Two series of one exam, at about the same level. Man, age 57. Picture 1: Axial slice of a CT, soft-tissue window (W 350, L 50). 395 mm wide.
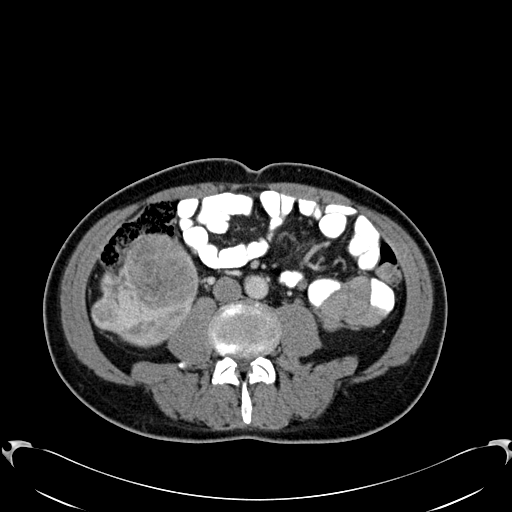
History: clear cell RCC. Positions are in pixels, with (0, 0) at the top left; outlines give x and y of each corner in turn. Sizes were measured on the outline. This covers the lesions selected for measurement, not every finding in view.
The picture shows the outlined region in the right kidney, <outline>102 299 111 299 117 302 120 311 121 318 118 326 112 328 105 328 94 323 91 316 91 311 93 305 97 301</outline>. Right renal mass: 62 × 50 mm, averaging 60 HU; <outline>164 235 184 251 192 267 195 283 194 294 187 303 172 309 150 307 136 294 129 278 126 260 129 248 139 238</outline>.
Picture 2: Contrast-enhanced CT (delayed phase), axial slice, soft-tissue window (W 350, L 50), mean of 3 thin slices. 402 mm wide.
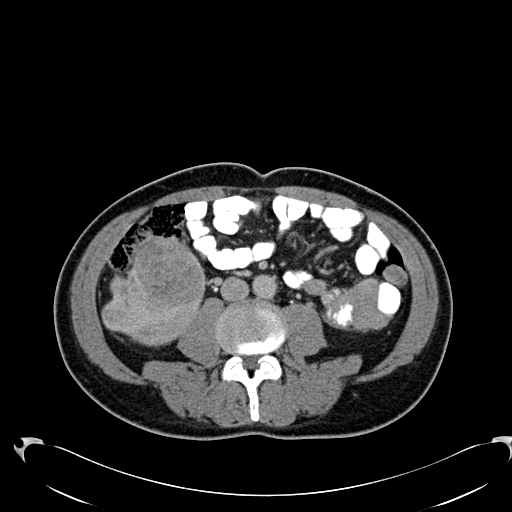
The picture shows the outlined region in the right kidney, <outline>112 302 123 303 131 306 134 309 137 317 136 325 133 328 127 330 116 330 106 326 103 321 102 316 102 312 104 306</outline>. The picture shows a right renal mass, 72 × 60 mm, about 70 HU; <outline>157 241 182 243 191 250 203 272 204 289 196 310 179 320 147 325 140 324 137 313 128 301 126 291 129 276 139 252 149 243</outline>.
The right renal mass measures 60 HU on picture 1 and 70 HU on picture 2 (delayed phase).